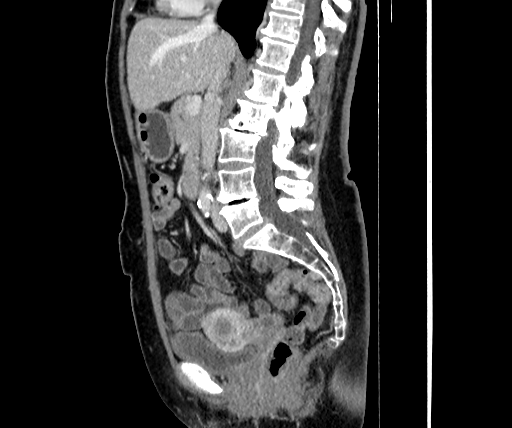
TECHNIQUE: Contrast-enhanced CT (venous phase), sagittal reformat, soft-tissue window (W 350, L 50).
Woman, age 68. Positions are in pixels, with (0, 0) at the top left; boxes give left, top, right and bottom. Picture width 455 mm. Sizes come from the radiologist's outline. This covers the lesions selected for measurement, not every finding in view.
FINDINGS: Tumor-bearing uterus: 5.3 × 3.7 cm, averaging 95 HU; <box>202 308 259 351</box>.
IMPRESSION: The tumor in the uterus proved to be endometrioid endometrial carcinoma.